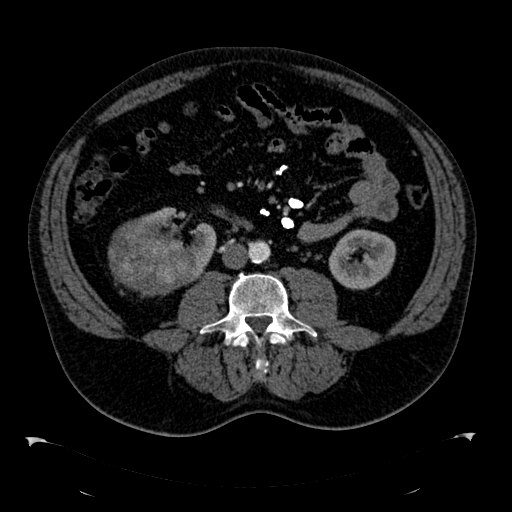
Picture 1: Contrast-enhanced CT, axial slice, soft-tissue window (W 450, L 110), mean of 3 thin slices. 441 mm wide.
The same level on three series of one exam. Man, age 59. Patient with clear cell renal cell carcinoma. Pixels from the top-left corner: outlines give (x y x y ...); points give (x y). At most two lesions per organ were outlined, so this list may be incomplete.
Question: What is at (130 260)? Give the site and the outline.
Answer: Right renal mass, 83 × 63 mm, averaging 60 HU; outline (148 218 154 221 166 237 194 246 200 254 201 266 196 276 179 287 160 294 144 294 128 288 112 273 108 258 110 239 128 221).
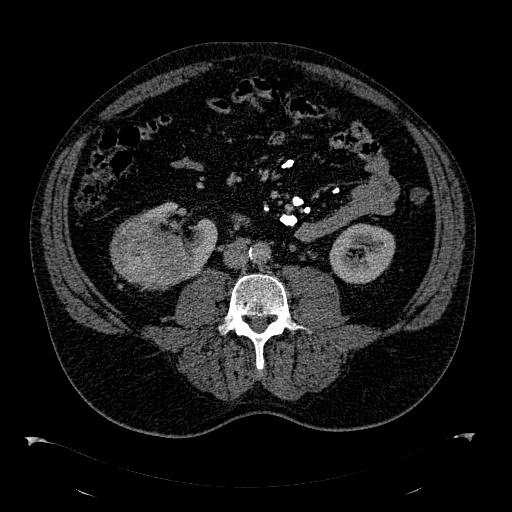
Picture 2: Axial slice of a contrast-enhanced CT, soft-tissue window (W 450, L 110). 441 mm wide.
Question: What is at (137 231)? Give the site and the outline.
Answer: Right renal mass, 72 mm in long axis, averaging 85 HU; outline (140 216 151 219 160 230 169 231 180 237 188 257 187 272 184 278 166 288 145 289 115 270 111 256 112 241 117 228 128 219).
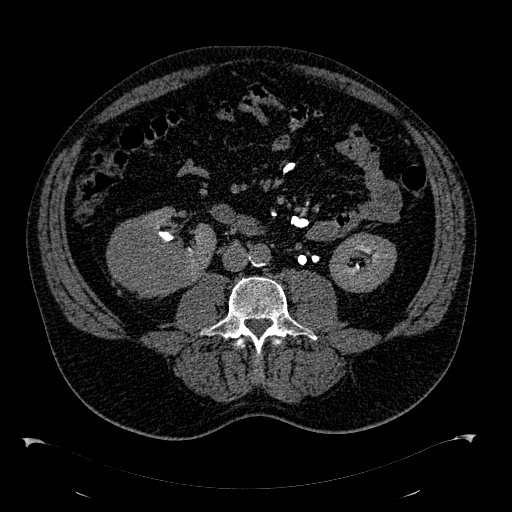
Picture 3: Axial slice of a delayed-phase CT, soft-tissue window (W 450, L 110). 438 mm wide.
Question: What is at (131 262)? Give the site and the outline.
Answer: Right renal mass, 79 × 61 mm, about 55 HU; outline (136 217 149 218 155 222 159 236 163 241 170 243 178 239 184 242 192 265 193 274 191 280 184 286 161 295 144 295 119 284 109 267 107 257 108 242 114 230 120 223).
Mean attenuation of the right renal mass: 60 HU on picture 1, 85 HU on picture 2 and 55 HU on picture 3 (delayed phase).